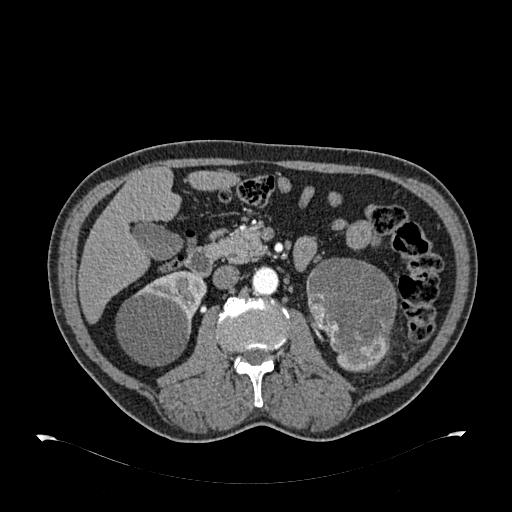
Picture 1: Arterial-phase CT, axial slice, soft-tissue window (W 400, L 40).
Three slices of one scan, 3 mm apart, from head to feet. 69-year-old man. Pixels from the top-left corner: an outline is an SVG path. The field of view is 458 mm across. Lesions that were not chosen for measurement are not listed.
FINDINGS: A left renal mass is seen (92 × 77 mm); outline M341 257L365 262L383 272L392 285L396 303L394 317L378 342L367 353L344 355L335 350L327 333L317 327L310 311L306 286L308 277L318 263L327 259Z.
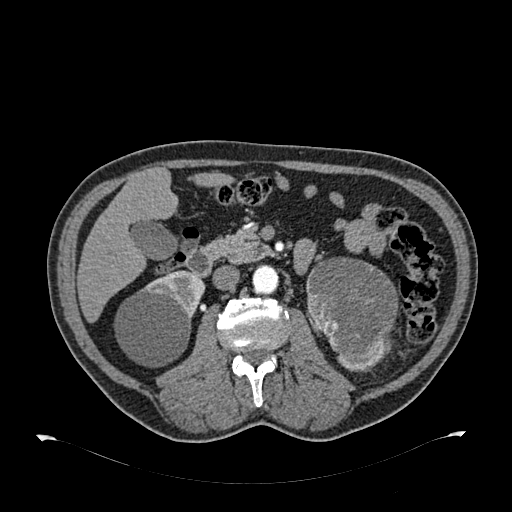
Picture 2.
FINDINGS: A left renal mass is seen (96 × 78 mm); outline M340 256L366 262L386 274L393 284L397 297L395 318L368 356L353 359L342 358L333 350L309 311L306 288L308 277L313 267L327 258Z.
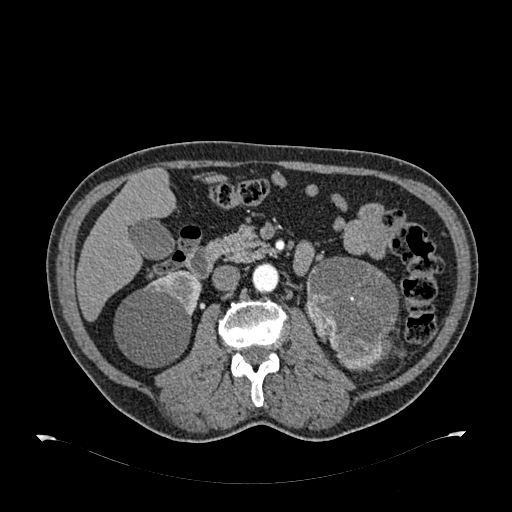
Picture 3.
FINDINGS: The picture shows a left renal mass, 96 mm in long axis; outline M346 257L363 261L384 273L397 292L398 306L394 322L374 353L366 358L348 361L342 358L327 337L319 332L309 315V274L325 259Z.
IMPRESSION: Tissue diagnosis of the left renal mass: clear cell RCC.